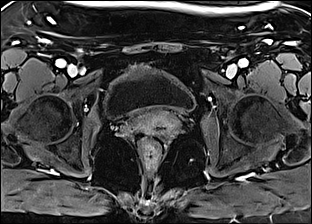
Post-contrast fat-suppressed T1-weighted MRI, axial slice.
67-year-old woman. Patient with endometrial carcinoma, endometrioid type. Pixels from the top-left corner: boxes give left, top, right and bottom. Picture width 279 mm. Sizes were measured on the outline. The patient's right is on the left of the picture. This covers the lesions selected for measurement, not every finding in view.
- Outer part of the uterus: 23 × 18 mm; <box>148 114 172 134</box>